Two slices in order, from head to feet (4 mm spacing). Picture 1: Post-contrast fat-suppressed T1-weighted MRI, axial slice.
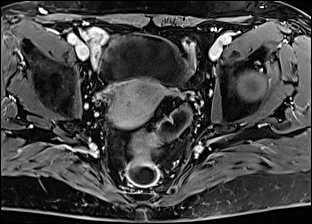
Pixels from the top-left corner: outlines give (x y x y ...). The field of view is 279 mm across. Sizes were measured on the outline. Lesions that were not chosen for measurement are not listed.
FINDINGS: The picture shows the uterus with the tumor inside it, 40 × 35 mm; outline (133 87 142 91 149 97 151 111 145 121 133 128 121 128 114 125 110 119 109 109 121 90).
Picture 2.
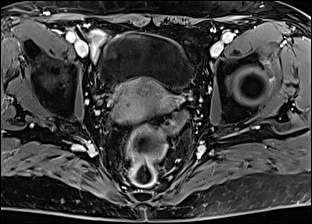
FINDINGS: Uterus: 34 × 29 mm; outline (129 92 139 93 146 101 146 113 143 120 132 123 121 123 115 121 112 111 119 97).
IMPRESSION: Tissue diagnosis of the tumor in the uterus: endometrial carcinoma, endometrioid type.